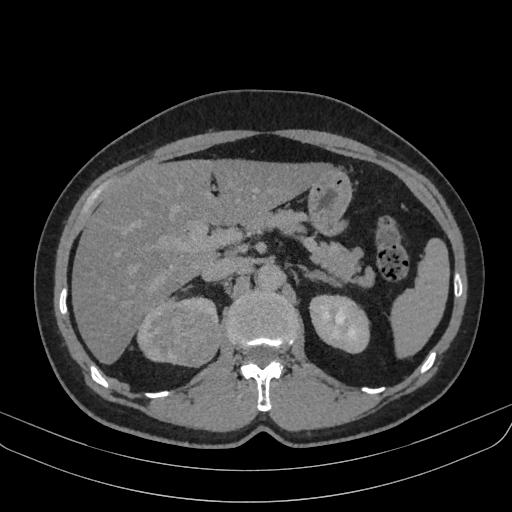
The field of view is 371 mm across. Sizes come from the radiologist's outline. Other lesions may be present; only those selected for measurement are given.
- Edge of the right renal mass: 19 × 6 mm
- Mass in the right kidney: 44 × 42 mm, mean 65 HU
Tissue diagnosis of the mass in the right kidney: renal cell carcinoma of the clear cell type.
Axial slice of a contrast-enhanced CT (delayed phase), soft-tissue window (W 400, L 50).